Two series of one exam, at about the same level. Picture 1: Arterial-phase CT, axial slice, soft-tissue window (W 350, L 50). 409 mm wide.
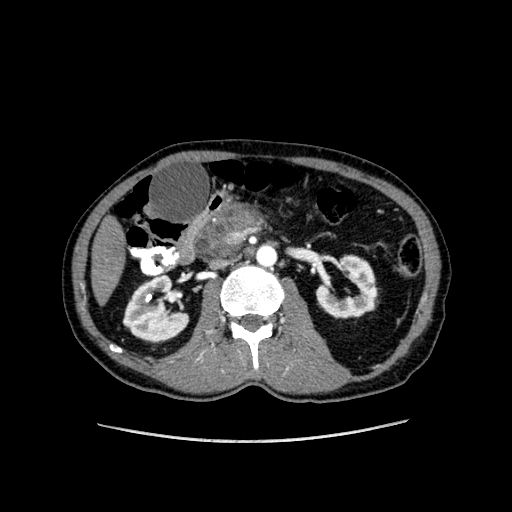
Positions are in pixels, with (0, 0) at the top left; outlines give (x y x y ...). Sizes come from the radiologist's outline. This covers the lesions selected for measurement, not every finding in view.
FINDINGS:
1. The picture shows the outer part of the mass in the pancreas, 30 × 12 mm; outline (217 244 231 246 244 244 244 248 233 256 209 256).
2. Tumor in the pancreas: 28 × 19 mm, about 30 HU; outline (229 194 234 194 242 197 249 202 250 206 249 208 242 215 223 218 218 217 217 215 217 210 219 206).
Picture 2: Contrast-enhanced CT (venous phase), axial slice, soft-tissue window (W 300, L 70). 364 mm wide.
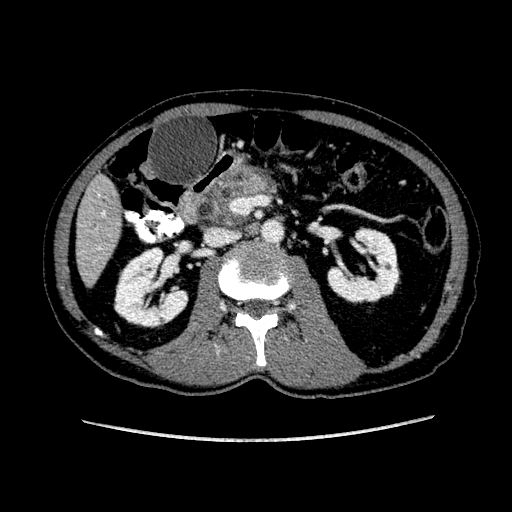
FINDINGS:
1. Edge of the mass in the pancreas: 28 × 10 mm; outline (218 211 224 211 248 219 246 223 236 226 214 224 209 221 211 215).
2. Tumor in the pancreas: 23 × 18 mm, mean 60 HU; outline (239 155 244 155 252 158 256 160 257 163 256 174 250 178 230 178 228 176 228 173 232 163 237 156).
Mean attenuation of the tumor in the pancreas: 30 HU on picture 1 (arterial phase) and 60 HU on picture 2 (venous phase).